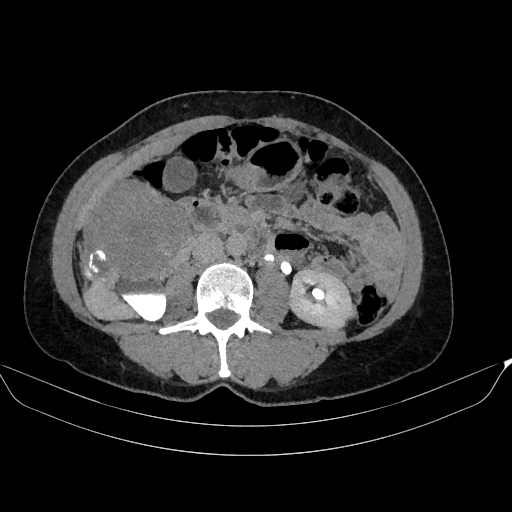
Axial slice of a delayed-phase CT, soft-tissue window (W 350, L 50).
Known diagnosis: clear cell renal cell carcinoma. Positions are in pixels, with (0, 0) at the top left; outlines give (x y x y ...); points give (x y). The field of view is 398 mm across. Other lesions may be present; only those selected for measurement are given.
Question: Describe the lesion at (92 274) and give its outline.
Answer: Lesion in the right kidney, 3.1 cm in long axis; outline (98 250 104 255 117 273 117 279 113 285 104 285 86 277 84 267 88 253).
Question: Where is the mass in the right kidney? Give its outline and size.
Answer: Outline (119 181 142 182 178 204 189 221 190 235 184 249 164 271 146 280 133 281 120 275 88 234 87 221 92 207 111 185), 8.1 × 7.7 cm.